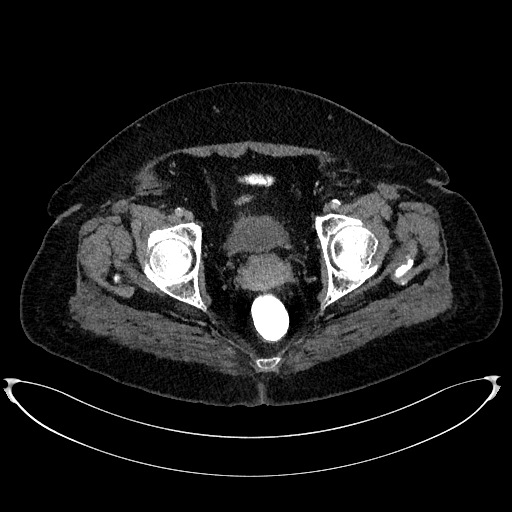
Contrast-enhanced CT (venous phase), axial slice, soft-tissue window.
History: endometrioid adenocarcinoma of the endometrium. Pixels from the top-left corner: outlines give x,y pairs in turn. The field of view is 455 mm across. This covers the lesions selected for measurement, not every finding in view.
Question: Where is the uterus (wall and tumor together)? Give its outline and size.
Answer: Outline (260,254,275,255,286,264,290,272,290,279,287,282,267,290,244,288,238,281,241,270,250,257), 48 × 33 mm.